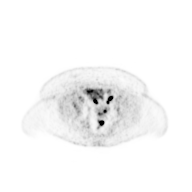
Picture 1: PET, axial slice, inverted gray scale from SUV 0 to 5.
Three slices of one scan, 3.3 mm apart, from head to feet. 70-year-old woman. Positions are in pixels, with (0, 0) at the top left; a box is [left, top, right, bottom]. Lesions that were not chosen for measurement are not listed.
FINDINGS: Uterine tumor: mean SUV about 3; box [98, 109, 106, 115].
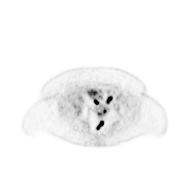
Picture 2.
FINDINGS: A uterine tumor is seen (mean SUV about 3); box [97, 109, 106, 115].
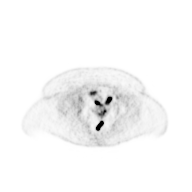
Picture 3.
FINDINGS: The picture shows a uterine tumor, mean SUV about 3; box [98, 109, 106, 115].